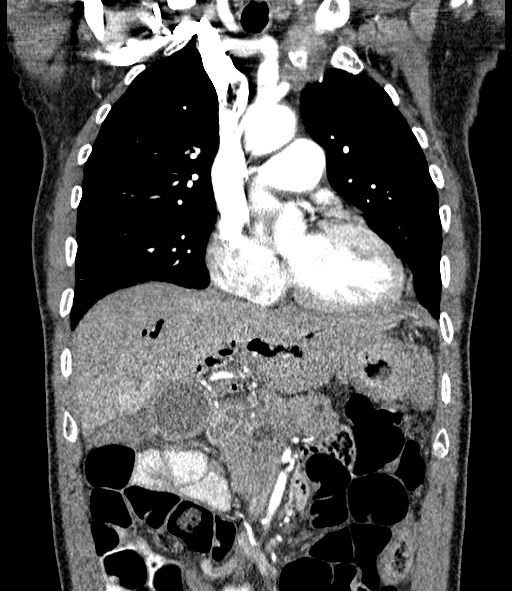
Coronal reformat of a contrast-enhanced CT, soft-tissue window (W 350, L 50).
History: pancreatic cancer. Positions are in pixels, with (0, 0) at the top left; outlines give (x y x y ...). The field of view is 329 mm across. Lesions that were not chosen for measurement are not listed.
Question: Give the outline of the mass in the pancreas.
Answer: Outline (229 445 256 445 274 453 275 469 269 473 269 479 256 489 256 492 239 492 232 489 233 478 228 473 231 469 222 453 223 449), 3.6 × 3.3 cm.